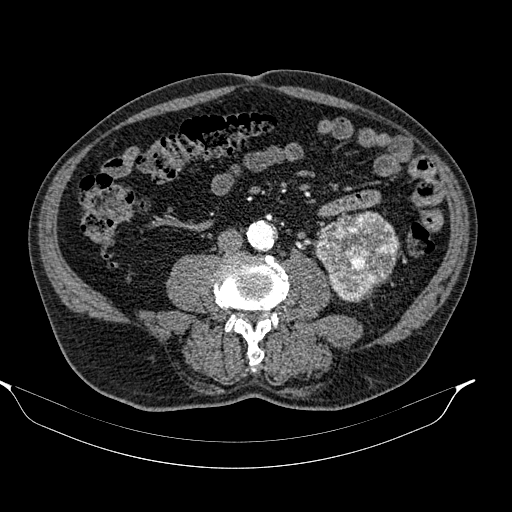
Picture 1: Contrast-enhanced CT (arterial phase), axial slice, soft-tissue window (W 400, L 40).
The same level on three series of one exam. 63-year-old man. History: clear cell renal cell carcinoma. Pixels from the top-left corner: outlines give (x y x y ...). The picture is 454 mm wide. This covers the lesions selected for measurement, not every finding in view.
FINDINGS: The picture shows a mass in the left kidney, 75 × 62 mm, averaging 80 HU; outline (357 212 369 212 380 216 388 222 398 242 397 255 390 274 379 282 368 282 330 270 319 261 316 253 315 244 319 229 336 217).
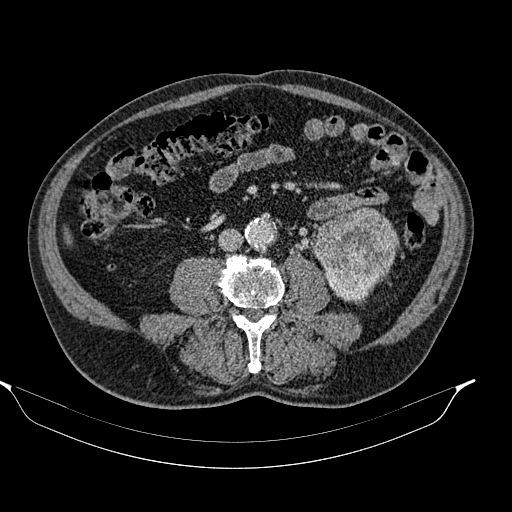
Picture 2: Venous-phase CT, axial slice, soft-tissue window (W 400, L 40).
FINDINGS: Mass in the left kidney: 73 mm in long axis, mean 65 HU; outline (361 208 378 211 391 225 395 238 394 254 387 272 375 278 359 279 327 269 315 253 317 231 320 225).
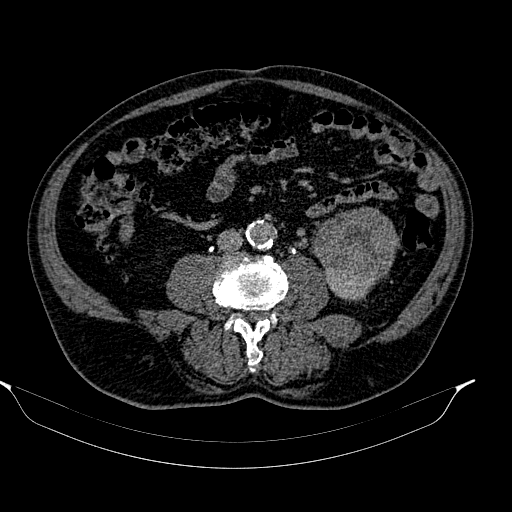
Picture 3: Contrast-enhanced CT, axial slice, soft-tissue window (W 400, L 90).
FINDINGS: The picture shows a mass in the left kidney, 76 × 63 mm, mean 50 HU; outline (355 207 370 207 378 210 391 221 399 240 393 265 387 273 373 277 347 274 325 266 318 259 314 249 315 238 322 223 332 216).
The mass in the left kidney measures 80 HU on picture 1 (arterial phase), 65 HU on picture 2 (venous phase) and 50 HU on picture 3.